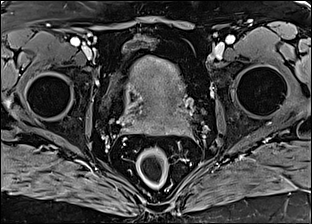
Picture 1: Post-contrast fat-suppressed T1-weighted MRI, axial slice.
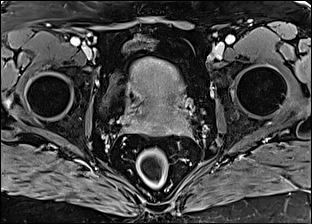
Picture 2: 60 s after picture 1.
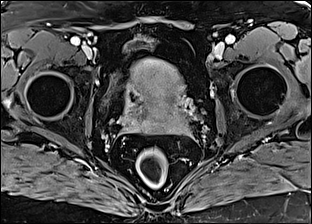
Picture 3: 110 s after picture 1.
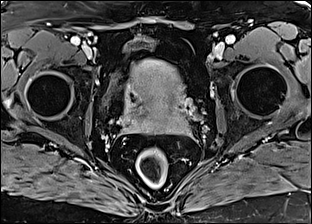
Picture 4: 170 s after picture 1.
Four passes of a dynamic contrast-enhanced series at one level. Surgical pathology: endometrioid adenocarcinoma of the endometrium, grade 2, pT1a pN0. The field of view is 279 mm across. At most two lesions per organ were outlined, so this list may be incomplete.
Tumor-bearing uterus: 6.4 × 4.4 cm.